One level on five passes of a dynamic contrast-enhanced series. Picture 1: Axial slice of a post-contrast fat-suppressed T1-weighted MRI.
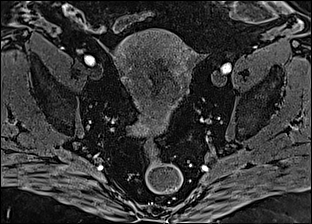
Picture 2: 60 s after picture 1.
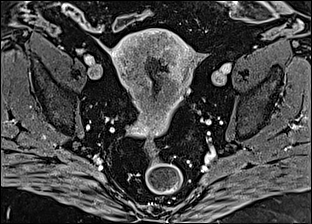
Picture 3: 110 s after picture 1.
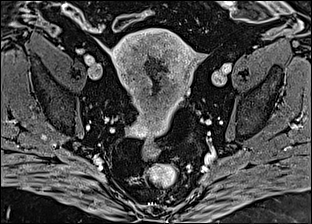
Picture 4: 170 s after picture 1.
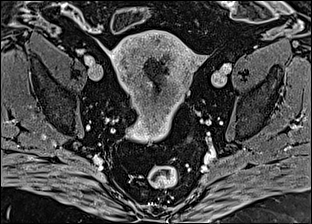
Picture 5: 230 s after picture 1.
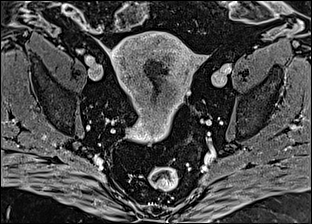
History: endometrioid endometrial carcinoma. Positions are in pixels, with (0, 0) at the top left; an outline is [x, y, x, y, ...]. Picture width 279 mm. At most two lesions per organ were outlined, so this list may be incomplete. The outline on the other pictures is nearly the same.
- Tumor-bearing uterus: 10.3 × 7.6 cm; outline [150, 31, 169, 33, 179, 38, 190, 49, 194, 57, 195, 68, 183, 102, 173, 116, 166, 137, 158, 141, 137, 143, 129, 140, 127, 135, 139, 115, 118, 82, 111, 63, 111, 52, 120, 40]
Compared with picture 1, the tumor-bearing uterus has a signal of 1.6× on picture 2, 1.6× on picture 3, 1.6× on picture 4 and 1.6× on picture 5.